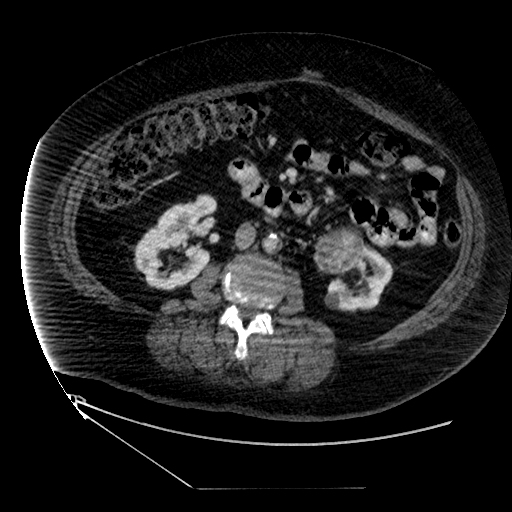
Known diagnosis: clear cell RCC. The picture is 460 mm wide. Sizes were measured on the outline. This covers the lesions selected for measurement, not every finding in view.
Selected for measurement:
- Mass in the left kidney: 4.9 × 3.9 cm, about 80 HU
Axial slice of a contrast-enhanced CT, soft-tissue window (W 400, L 90).